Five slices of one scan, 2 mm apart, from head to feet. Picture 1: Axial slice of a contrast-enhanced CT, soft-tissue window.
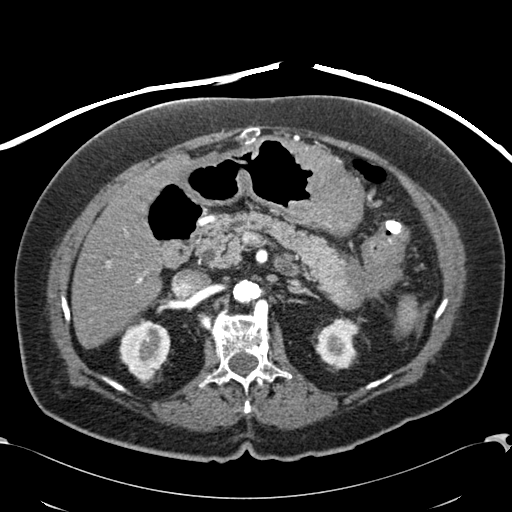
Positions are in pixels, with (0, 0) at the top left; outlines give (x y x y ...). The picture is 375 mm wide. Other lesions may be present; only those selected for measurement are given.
- Mass in the tail of the pancreas: 41 × 16 mm; outline (344 253 349 253 360 261 366 275 365 295 357 307 350 306 346 295 346 264 342 257)
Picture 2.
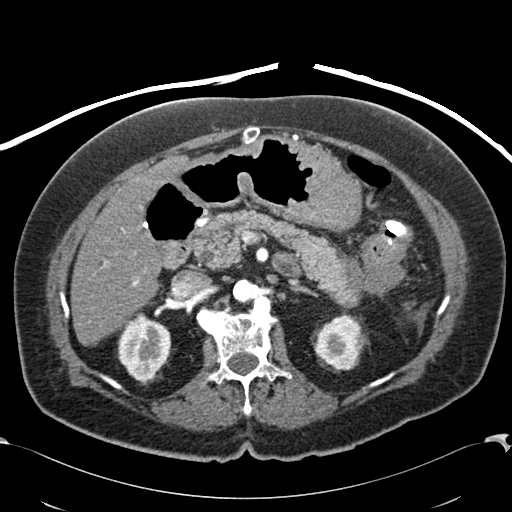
- Mass in the tail of the pancreas: 32 mm in long axis; outline (345 254 355 258 362 273 362 288 359 295 355 296 348 291 345 269 339 259 340 256)
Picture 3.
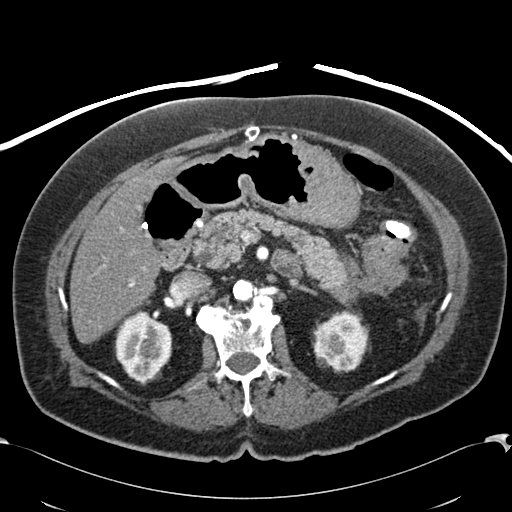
- Outer part of the mass in the tail of the pancreas: 34 × 11 mm; outline (342 253 352 256 359 268 356 286 357 294 353 298 349 297 344 289 346 271 342 263 338 258)
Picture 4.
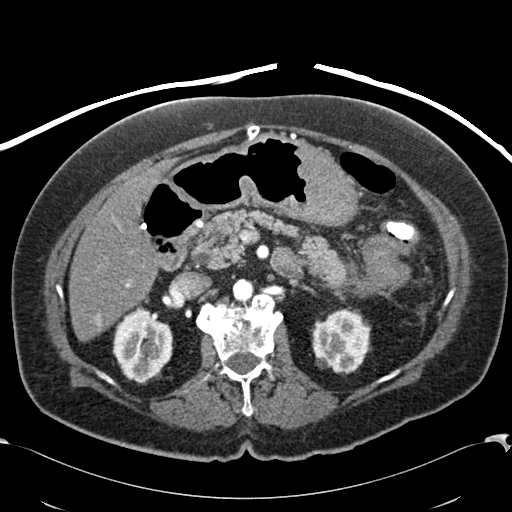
- Edge of the mass in the tail of the pancreas: 18 × 10 mm; outline (349 262 353 262 358 267 357 281 353 284 346 285 344 282 346 276 345 265)
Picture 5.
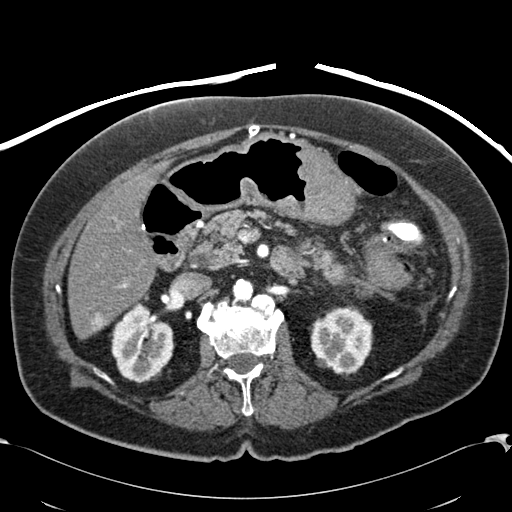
- Outer part of the mass in the tail of the pancreas: 18 × 11 mm; outline (348 263 353 263 357 266 358 272 351 276 350 284 345 285 343 282 344 268)
The mass in the tail of the pancreas proved to be ductal adenocarcinoma of the pancreas.